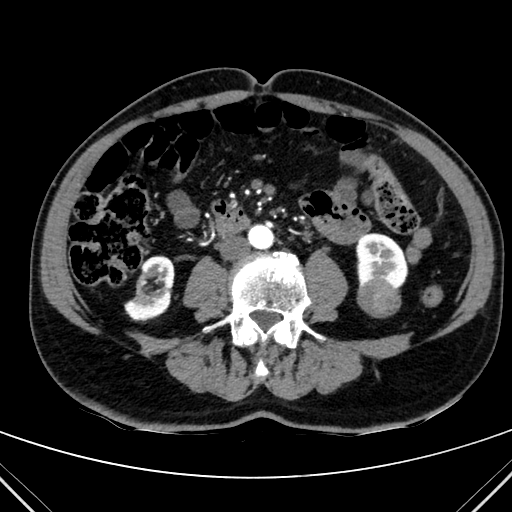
Picture 1: Axial slice of an arterial-phase CT, soft-tissue window (W 350, L 50).
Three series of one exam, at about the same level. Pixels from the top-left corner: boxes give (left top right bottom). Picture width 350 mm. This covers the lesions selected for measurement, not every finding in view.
Measured lesion:
- Left renal mass: 31 × 27 mm, mean 65 HU; box (357 278 400 317)
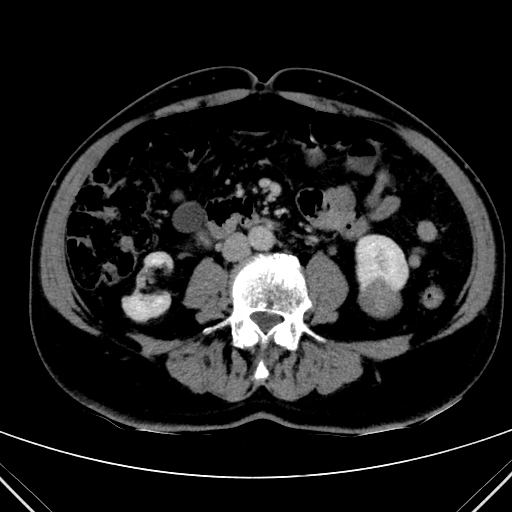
Picture 2: Axial slice of a contrast-enhanced CT, soft-tissue window (W 300, L 70), mean of 3 thin slices.
- Left renal mass: 31 mm in long axis, averaging 60 HU; box (358 279 402 318)
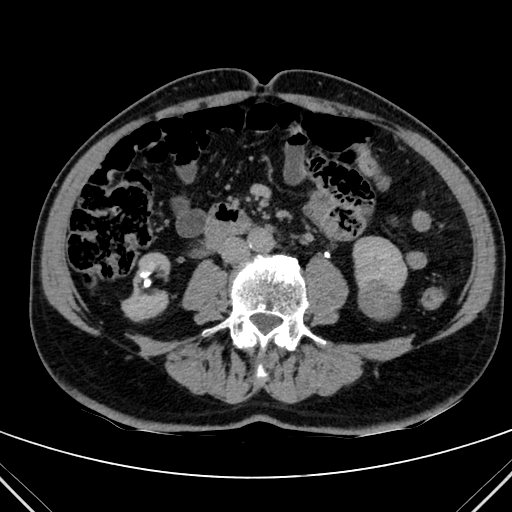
Picture 3: Axial slice of a contrast-enhanced CT (delayed phase), soft-tissue window (W 350, L 50).
- Left renal mass: 31 × 27 mm, averaging 45 HU; box (358 280 401 320)
The left renal mass measures 65 HU on picture 1 (arterial phase), 60 HU on picture 2 and 45 HU on picture 3 (delayed phase).
The left renal mass proved to be clear cell renal cell carcinoma.